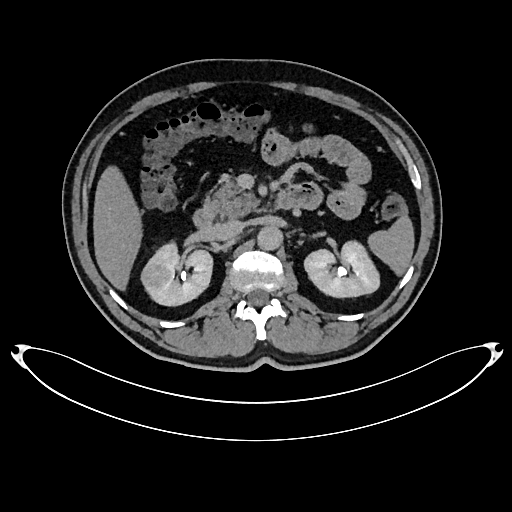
Picture 1: Axial slice of a contrast-enhanced CT (delayed phase), soft-tissue window (W 350, L 50).
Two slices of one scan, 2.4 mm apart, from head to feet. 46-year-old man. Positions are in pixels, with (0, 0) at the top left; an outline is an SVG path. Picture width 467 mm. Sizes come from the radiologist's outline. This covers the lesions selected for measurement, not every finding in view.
FINDINGS: The picture shows a right renal mass, 26 × 23 mm, mean 90 HU; outline M151 264L162 265L167 270L169 275L168 281L156 289L146 288L142 282L141 277L144 268Z.
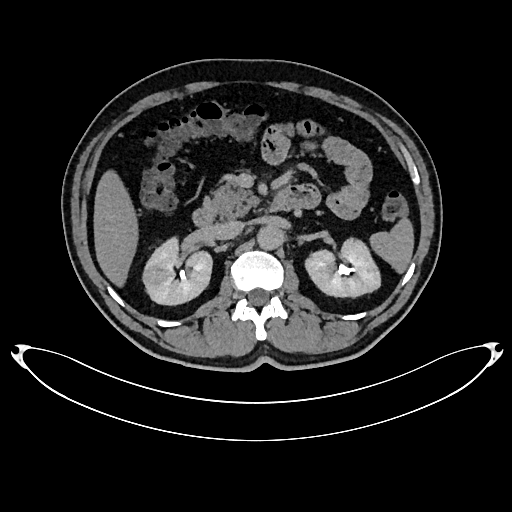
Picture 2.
FINDINGS: The picture shows a right renal mass, 23 × 20 mm, averaging 90 HU; outline M155 265L166 271L167 278L159 286L150 288L145 284L144 274L149 266Z.
IMPRESSION: Pathology of the right renal mass: clear cell renal cell carcinoma.